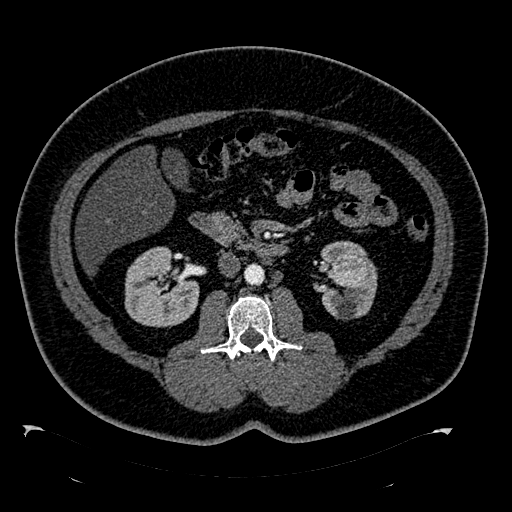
Picture 1: Contrast-enhanced CT, axial slice, soft-tissue window (W 400, L 90), mean of 3 thin slices.
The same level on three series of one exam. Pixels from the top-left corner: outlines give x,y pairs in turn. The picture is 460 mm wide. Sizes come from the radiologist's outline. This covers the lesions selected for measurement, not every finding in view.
FINDINGS: The picture shows a tumor in the left kidney, 3.3 cm in long axis, averaging 130 HU; outline (344,254,352,254,356,255,362,259,366,267,366,275,363,282,359,286,348,287,337,283,333,279,333,263,334,260,338,256).
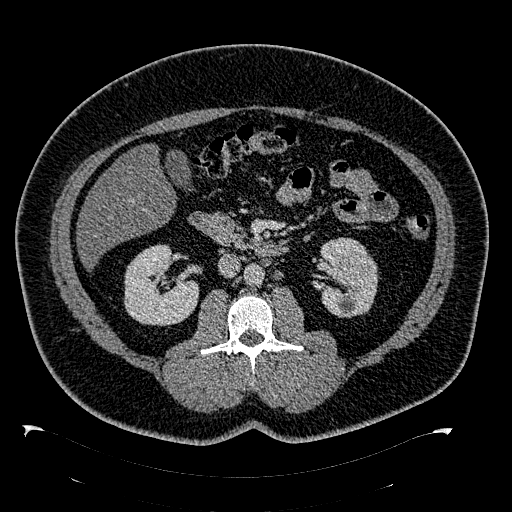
Picture 2: Venous-phase CT, axial slice, soft-tissue window (W 350, L 50), mean of 3 thin slices.
FINDINGS: The picture shows a tumor in the left kidney, 3.8 × 3.4 cm, averaging 90 HU; outline (342,246,350,246,363,252,368,267,364,279,350,283,335,279,329,267,329,258,333,250).
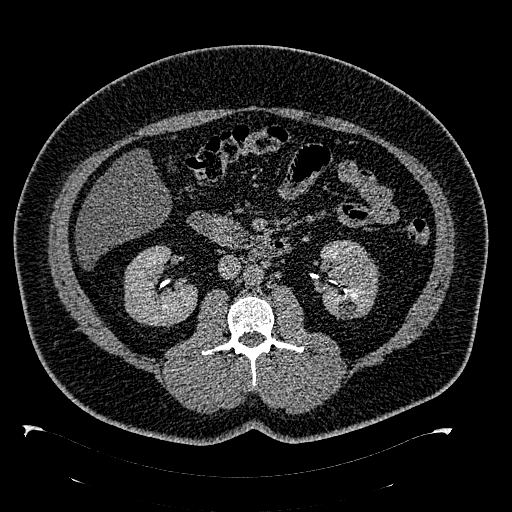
Picture 3: Delayed-phase CT, axial slice, soft-tissue window (W 350, L 50).
FINDINGS: Tumor in the left kidney: 3.4 × 3.1 cm, mean 55 HU; outline (344,250,354,250,360,253,364,257,366,262,366,271,364,276,359,281,352,284,345,284,337,281,333,276,331,271,331,261,333,256).
The tumor in the left kidney measures 130 HU on picture 1, 90 HU on picture 2 (venous phase) and 55 HU on picture 3 (delayed phase).
IMPRESSION: Pathology of the tumor in the left kidney: clear cell RCC.